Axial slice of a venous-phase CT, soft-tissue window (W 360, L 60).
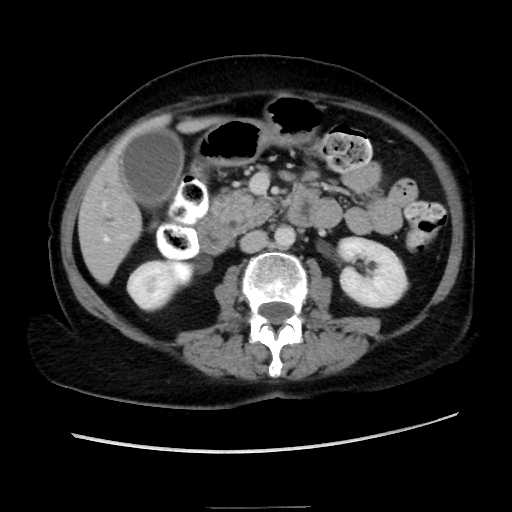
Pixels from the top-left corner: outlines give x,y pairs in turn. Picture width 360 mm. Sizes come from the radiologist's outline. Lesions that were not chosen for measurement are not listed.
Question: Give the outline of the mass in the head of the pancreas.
Answer: Outline (227,192,245,192,273,201,273,209,270,217,257,226,247,229,243,229,235,218,218,219,213,209,217,198), 4.3 cm in long axis, about 85 HU.
Tissue diagnosis of the mass in the head of the pancreas: ductal adenocarcinoma of the pancreas.